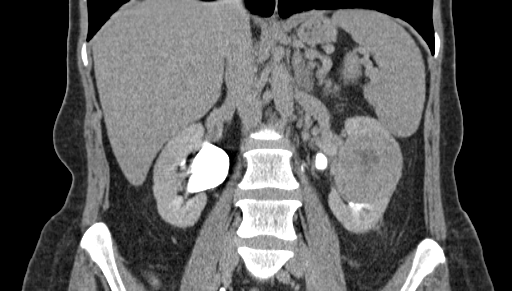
TECHNIQUE: Delayed-phase CT, coronal reformat, soft-tissue window.
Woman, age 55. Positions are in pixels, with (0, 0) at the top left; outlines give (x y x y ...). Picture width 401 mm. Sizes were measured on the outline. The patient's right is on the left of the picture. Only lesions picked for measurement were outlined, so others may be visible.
FINDINGS: A mass in the left kidney is seen (58 × 51 mm); outline (368 130 375 130 397 146 403 160 401 175 391 192 382 199 348 199 337 188 333 175 336 163 348 140).
IMPRESSION: Pathology of the mass in the left kidney: clear cell RCC.